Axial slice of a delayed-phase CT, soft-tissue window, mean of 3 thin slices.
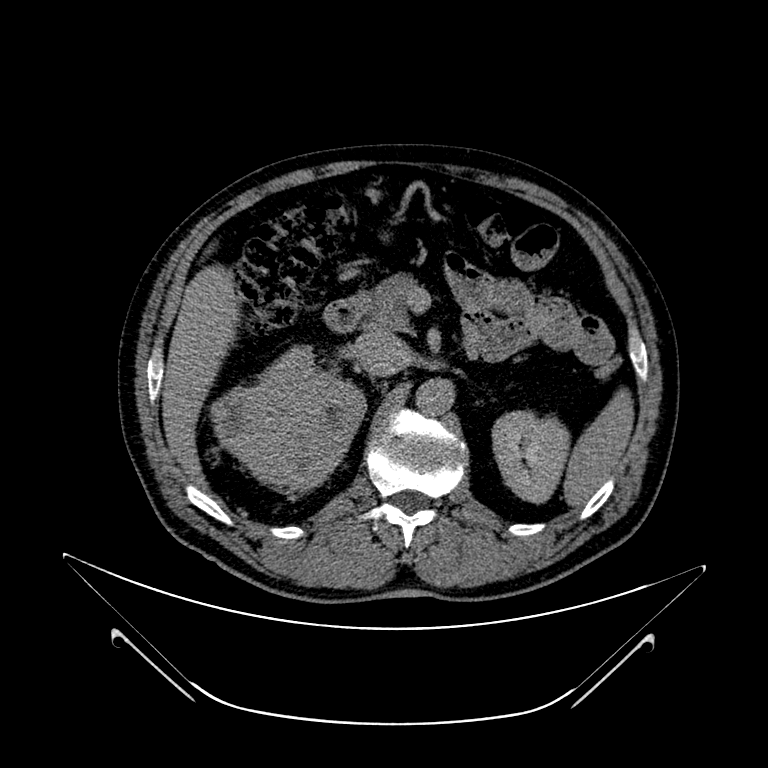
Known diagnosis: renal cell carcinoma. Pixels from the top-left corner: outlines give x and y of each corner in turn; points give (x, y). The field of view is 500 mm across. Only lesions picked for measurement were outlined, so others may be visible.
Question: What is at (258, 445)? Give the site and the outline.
Answer: Outlined region in the right kidney, 103 × 95 mm; <outline>298 346 307 346 313 351 319 370 324 372 330 368 340 371 363 393 366 410 336 469 309 493 293 496 264 484 243 468 217 438 210 419 210 410 214 400 235 386 261 376 283 354</outline>.